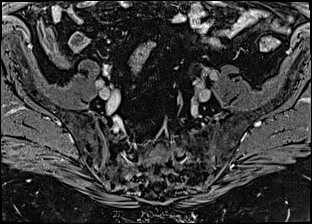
Picture 1: Axial slice of a post-contrast fat-suppressed T1-weighted MRI.
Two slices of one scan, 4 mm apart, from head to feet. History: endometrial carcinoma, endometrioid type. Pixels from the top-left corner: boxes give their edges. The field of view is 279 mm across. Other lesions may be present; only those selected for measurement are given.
Region outlined as a left pelvic lymph node: box (left=189, top=63, right=201, bottom=77).
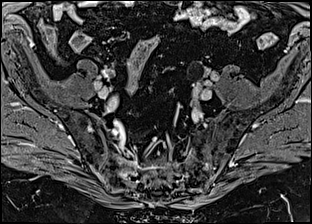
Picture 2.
The picture shows the region outlined as a left pelvic lymph node, box (left=187, top=61, right=203, bottom=80).